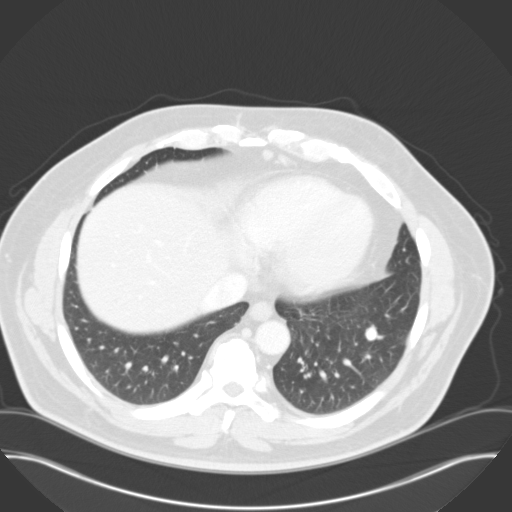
Picture 1: CT, axial slice through the chest, lung window (W 1500, L −600).
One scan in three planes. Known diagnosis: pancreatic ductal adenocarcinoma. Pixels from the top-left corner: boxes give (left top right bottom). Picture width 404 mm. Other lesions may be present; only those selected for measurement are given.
Measured lesion: The picture shows a left pulmonary lesion, 12 × 11 mm; box (365 328 377 341).
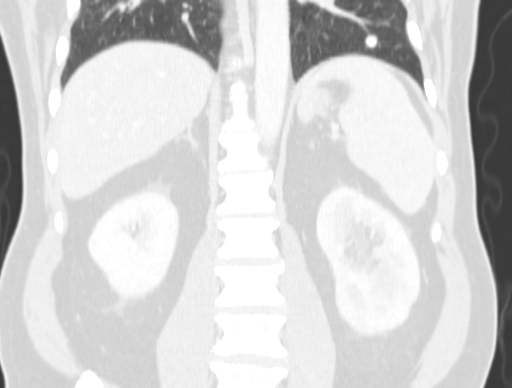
Picture 2: CT, coronal reformat, lung window (W 1500, L −600).
The picture shows a left pulmonary lesion, 12 mm in long axis; box (365 36 377 47).
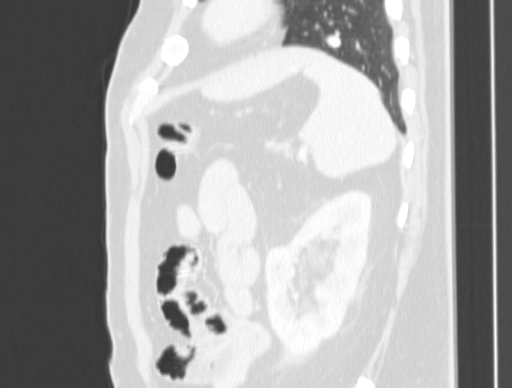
Picture 3: CT, sagittal reformat, lung window (W 1500, L −600).
Left pulmonary lesion: 13 × 10 mm; box (328 36 341 47).
Over the whole scan the left pulmonary lesion measures 12 × 11 mm across and 9 mm from top to bottom, about 0.6 mL.